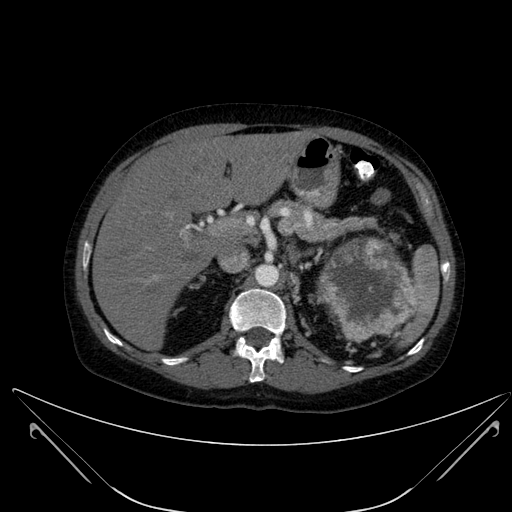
TECHNIQUE: Axial slice of a contrast-enhanced CT, soft-tissue window (W 450, L 110), mean of 3 thin slices.
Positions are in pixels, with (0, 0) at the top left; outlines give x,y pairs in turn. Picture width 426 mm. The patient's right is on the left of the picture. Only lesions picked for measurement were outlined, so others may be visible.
FINDINGS: The picture shows a mass in the left kidney, 89 × 84 mm, averaging 65 HU; outline (358,236,369,236,383,239,398,253,413,286,416,306,412,315,390,333,374,334,359,342,345,337,333,314,320,302,317,281,338,245).
IMPRESSION: Tissue diagnosis of the mass in the left kidney: clear cell RCC.